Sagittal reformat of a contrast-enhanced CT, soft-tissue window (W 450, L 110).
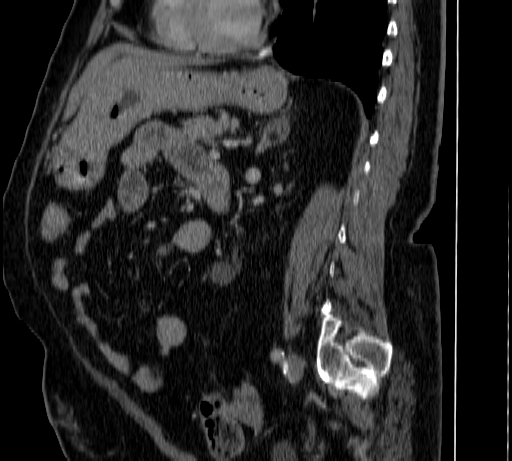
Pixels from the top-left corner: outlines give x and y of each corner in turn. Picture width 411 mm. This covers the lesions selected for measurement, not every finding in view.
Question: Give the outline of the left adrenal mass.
Answer: <outline>287 112 289 131 287 139 269 148 261 148 260 141 266 122 276 115</outline>, 36 mm in long axis, about 20 HU.